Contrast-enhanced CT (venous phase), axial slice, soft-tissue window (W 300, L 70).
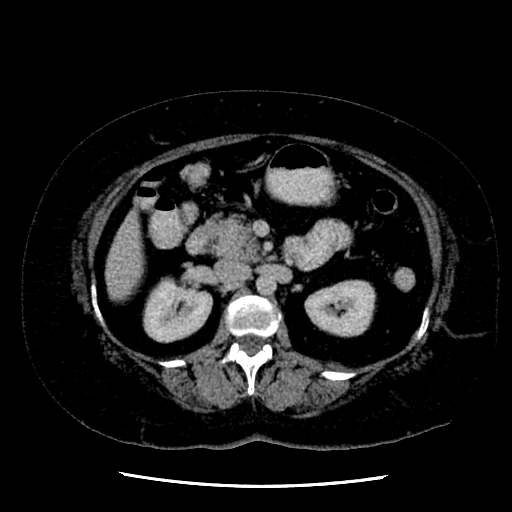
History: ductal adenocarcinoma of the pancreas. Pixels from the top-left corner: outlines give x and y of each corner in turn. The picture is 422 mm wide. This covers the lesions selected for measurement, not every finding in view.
FINDINGS: The picture shows a tumor in the head of the pancreas, 2.8 cm in long axis, averaging 75 HU; <outline>229 230 238 231 244 233 249 237 251 246 247 253 242 255 233 255 221 250 218 241 219 237 222 233</outline>.